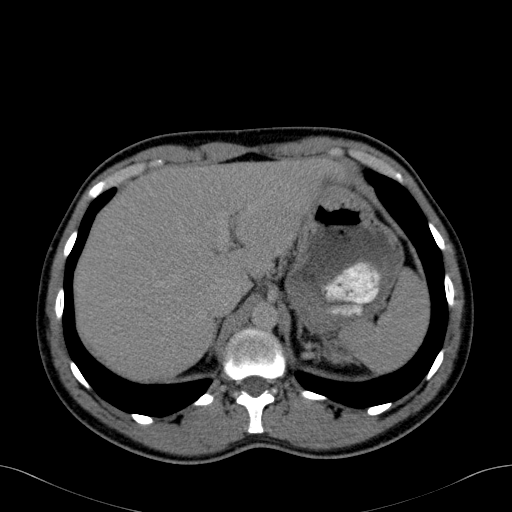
Axial slice of a contrast-enhanced CT (delayed phase), soft-tissue window (W 400, L 90).
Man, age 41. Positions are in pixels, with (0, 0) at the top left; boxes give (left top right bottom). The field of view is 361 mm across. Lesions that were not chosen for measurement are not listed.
- Outer part of the mass in the left kidney: 23 mm in long axis; box (322 338 352 364)